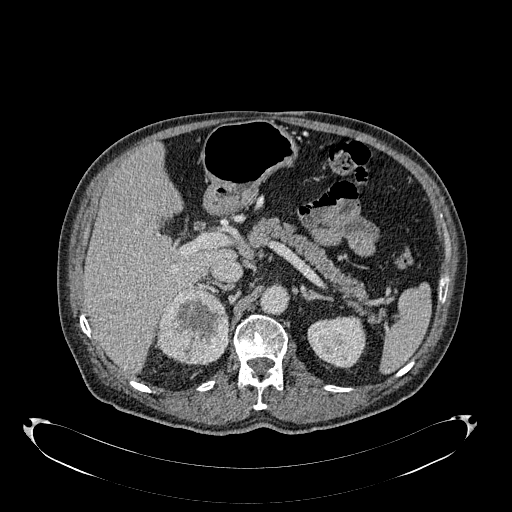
Picture 1: Axial slice of a contrast-enhanced CT (venous phase), soft-tissue window (W 400, L 40).
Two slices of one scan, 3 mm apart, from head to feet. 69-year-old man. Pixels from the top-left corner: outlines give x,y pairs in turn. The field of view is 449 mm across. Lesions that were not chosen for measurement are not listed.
FINDINGS: A mass in the right kidney (no. 1) is seen (64 × 57 mm, about 85 HU); outline (198,291,210,295,220,303,226,315,226,345,220,355,208,361,182,359,171,350,165,337,168,310,177,297,187,292).
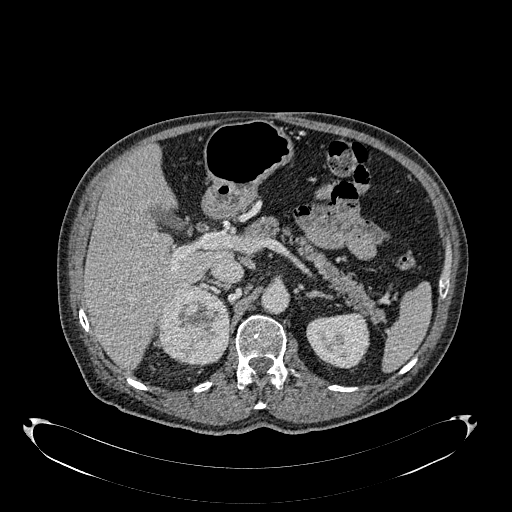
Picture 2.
FINDINGS:
1. The edge of the mass in the right kidney (no. 2) is seen (16 × 9 mm); outline (163,336,167,336,169,339,172,349,170,352,166,352,161,345,161,338).
2. Mass in the right kidney (no. 1): 62 × 53 mm, about 100 HU; outline (195,293,207,294,218,299,227,316,226,345,217,358,207,362,192,362,180,357,172,346,168,332,173,308,181,299).
IMPRESSION: The mass in the right kidney (no. 1) proved to be clear cell RCC.